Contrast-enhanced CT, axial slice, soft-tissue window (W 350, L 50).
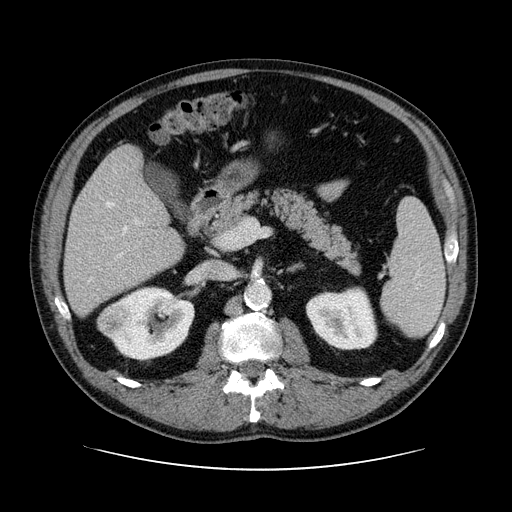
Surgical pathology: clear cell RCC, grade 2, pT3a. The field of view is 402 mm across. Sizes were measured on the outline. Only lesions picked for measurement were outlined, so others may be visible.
- Tumor in the right kidney: 2.8 × 2.3 cm, averaging 105 HU